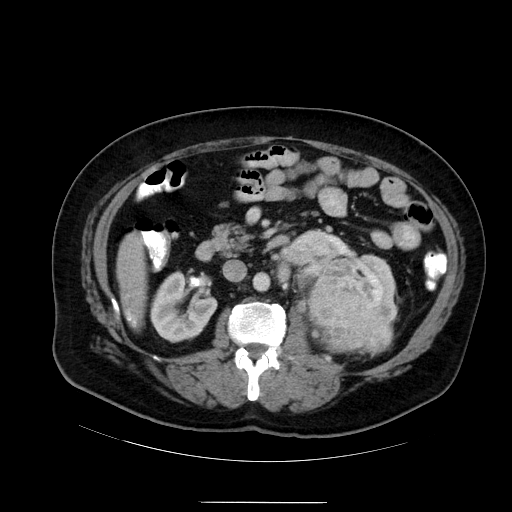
TECHNIQUE: Contrast-enhanced CT, axial slice, soft-tissue window (W 350, L 50).
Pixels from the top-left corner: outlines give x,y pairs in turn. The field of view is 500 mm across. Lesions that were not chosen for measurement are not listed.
FINDINGS:
1. Para-aortic lymph node: 14 mm in short axis, about 85 HU; outline (279,262,284,262,289,267,289,276,286,281,280,282,277,278,276,270).
2. Venous tumor thrombus: 61 × 44 mm, about 110 HU; outline (320,230,332,235,339,244,339,249,331,257,315,262,325,261,317,275,303,278,298,276,304,266,313,263,295,264,279,258,279,250,302,233).
3. A mass in the left kidney is seen (103 × 84 mm, averaging 100 HU); outline (348,259,359,274,380,285,389,294,396,314,392,323,392,338,385,349,375,352,331,351,311,335,309,295,327,261).
IMPRESSION: The mass in the left kidney proved to be clear cell RCC.